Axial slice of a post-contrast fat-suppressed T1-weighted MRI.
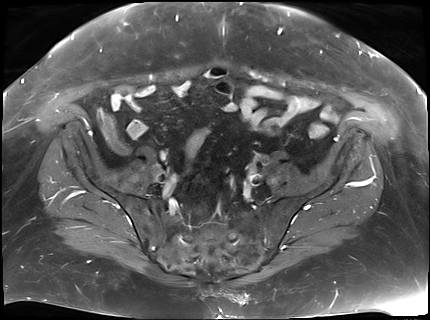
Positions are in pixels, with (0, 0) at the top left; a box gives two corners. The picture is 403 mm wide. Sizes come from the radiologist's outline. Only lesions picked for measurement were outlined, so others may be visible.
The picture shows the region outlined as a left pelvic lymph node, box x1=242 y1=149 x2=255 y2=163.